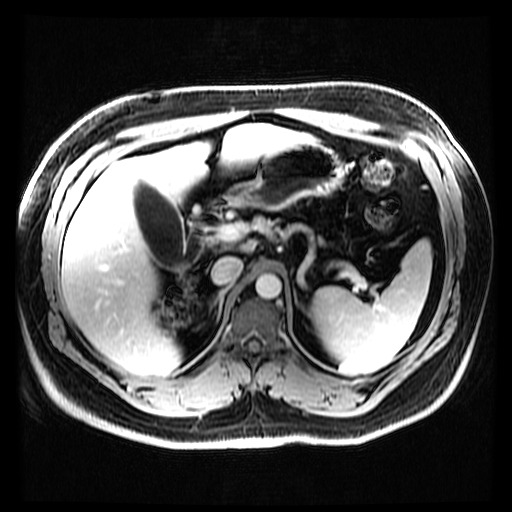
Post-contrast fat-suppressed T1-weighted MRI, axial slice.
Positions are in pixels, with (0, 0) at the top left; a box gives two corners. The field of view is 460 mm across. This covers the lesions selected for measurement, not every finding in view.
A retroperitoneal lymph node is seen (12 mm in short axis); box x1=230 y1=239 x2=256 y2=252.